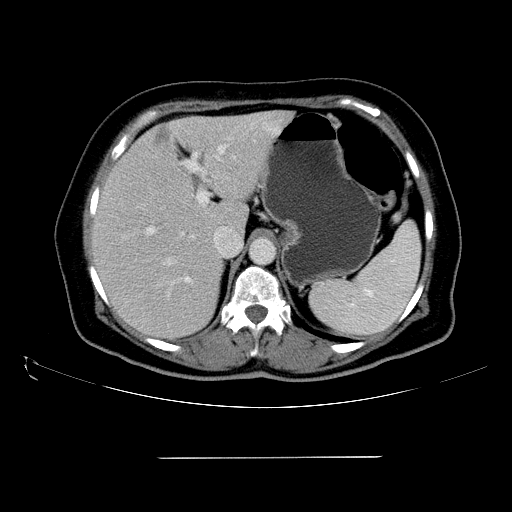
Picture 1: Contrast-enhanced CT, axial slice, soft-tissue window (W 300, L 70), mean of 3 thin slices.
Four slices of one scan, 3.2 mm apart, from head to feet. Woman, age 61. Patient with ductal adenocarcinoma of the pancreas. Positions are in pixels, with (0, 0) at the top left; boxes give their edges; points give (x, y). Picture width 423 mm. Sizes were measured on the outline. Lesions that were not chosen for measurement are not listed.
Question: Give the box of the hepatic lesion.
Answer: Box (left=154, top=124, right=171, bottom=145), 18 mm in long axis, averaging 80 HU.
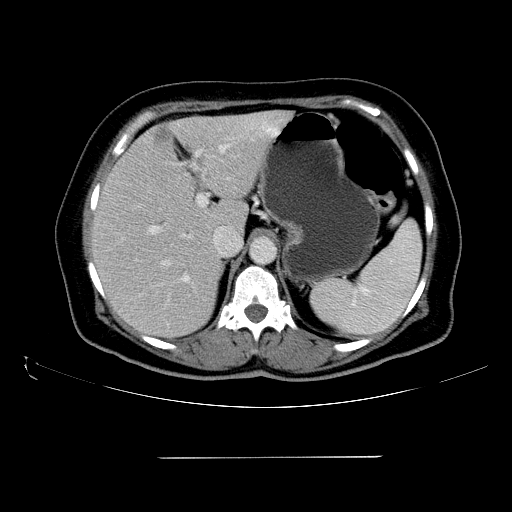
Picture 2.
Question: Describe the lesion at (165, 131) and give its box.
Answer: Hepatic lesion, 19 mm in long axis, mean 75 HU; box (left=154, top=124, right=171, bottom=144).
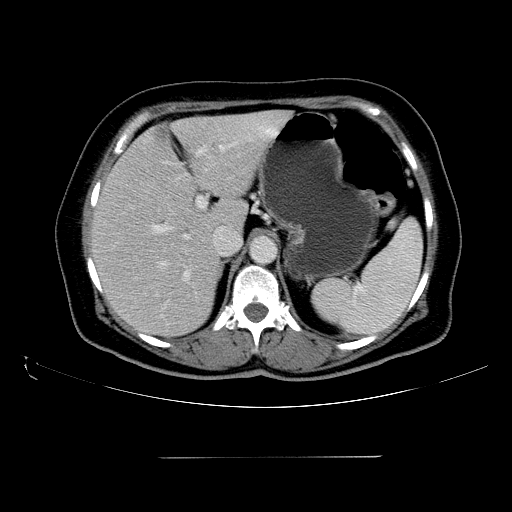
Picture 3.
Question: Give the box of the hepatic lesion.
Answer: Box (left=154, top=124, right=168, bottom=144), 18 × 12 mm, mean 75 HU.
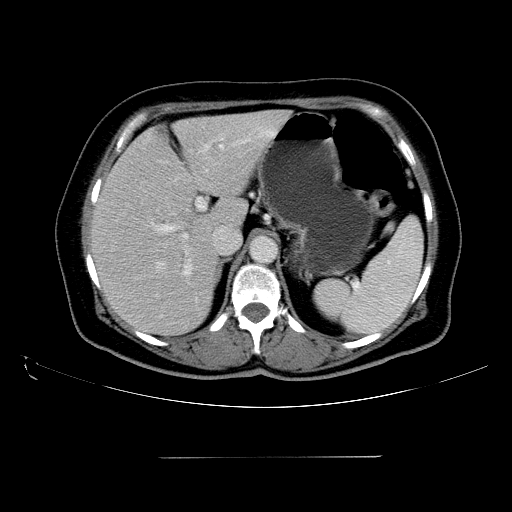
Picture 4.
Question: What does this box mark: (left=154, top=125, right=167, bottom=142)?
Answer: Hepatic lesion, 16 × 10 mm, about 70 HU.